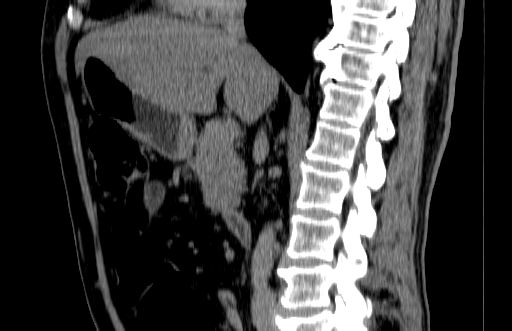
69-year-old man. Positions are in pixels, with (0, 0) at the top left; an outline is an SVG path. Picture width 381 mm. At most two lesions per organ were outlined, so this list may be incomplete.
The picture shows a tumor in the head of the pancreas, 24 × 19 mm; outline M222 161L226 162L230 166L229 176L226 181L231 189L224 193L220 190H215L208 182L204 176L205 170H209L212 167H217L219 165V162Z.
The tumor in the head of the pancreas proved to be pancreatic ductal adenocarcinoma.
Sagittal reformat of a CT, soft-tissue window (W 300, L 70).